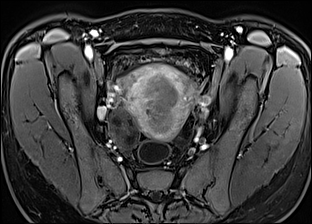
Picture 1: Post-contrast fat-suppressed T1-weighted MRI, oblique axial slice.
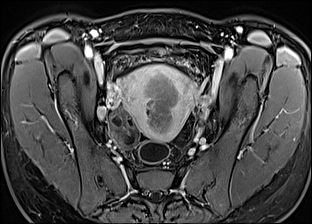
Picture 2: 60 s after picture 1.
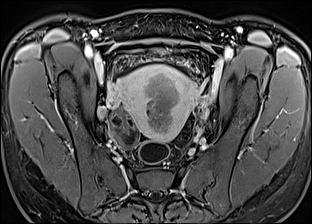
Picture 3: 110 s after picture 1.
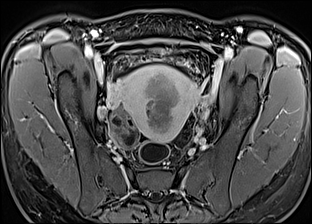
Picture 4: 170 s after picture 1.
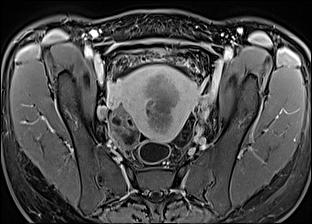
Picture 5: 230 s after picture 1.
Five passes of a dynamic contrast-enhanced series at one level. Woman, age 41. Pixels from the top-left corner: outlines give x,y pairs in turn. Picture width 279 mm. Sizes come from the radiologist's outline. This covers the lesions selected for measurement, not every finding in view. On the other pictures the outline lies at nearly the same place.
[{"finding": "right iliac lymph node", "details": "1.4 × 0.9 cm", "outline": "(99,106,105,106,106,108,106,112,102,120,99,120,97,115,97,107)"}, {"finding": "uterus (wall and tumor together)", "details": "7.0 × 6.7 cm", "outline": "(147,66,170,67,192,80,196,87,197,97,178,133,168,141,153,139,141,133,121,100,120,85,123,79)"}, {"finding": "left iliac lymph node", "details": "2.4 × 1.1 cm", "outline": "(209,94,210,96,208,104,209,113,206,118,201,119,198,113,200,98,202,96)"}]
Tissue diagnosis of the tumor in the uterus: endometrioid endometrial carcinoma.